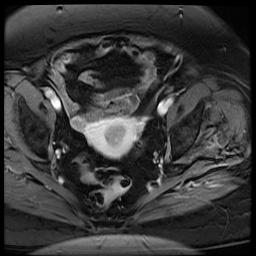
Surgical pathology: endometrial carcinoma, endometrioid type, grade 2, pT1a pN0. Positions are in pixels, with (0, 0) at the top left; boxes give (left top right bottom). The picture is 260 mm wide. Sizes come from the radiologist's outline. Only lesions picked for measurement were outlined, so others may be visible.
The picture shows the outlined region in the uterus, 1.9 × 1.7 cm; box (85 122 102 139). The picture shows an endometrial mass, 3.0 × 2.2 cm; box (103 121 127 148).
Post-contrast fat-suppressed T1-weighted MRI, axial slice.